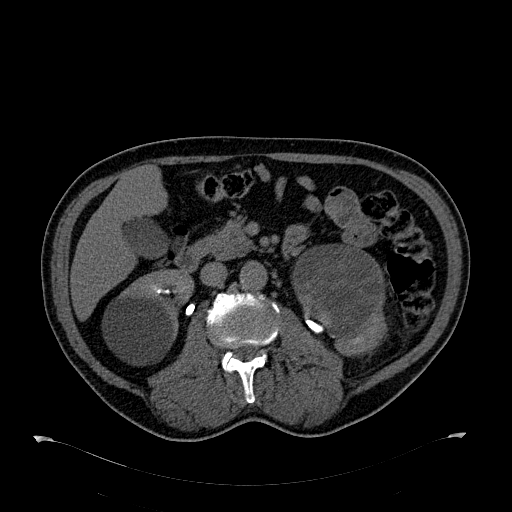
Delayed-phase CT, axial slice, soft-tissue window (W 450, L 110), mean of 3 thin slices.
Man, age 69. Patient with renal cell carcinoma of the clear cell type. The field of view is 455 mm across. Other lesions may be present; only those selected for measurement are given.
A left renal mass is seen (8.8 × 7.6 cm).